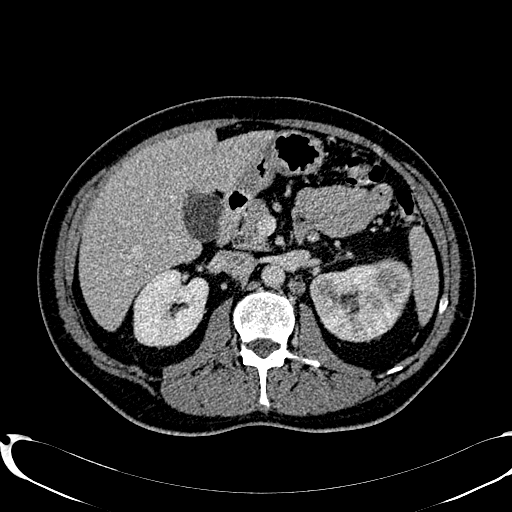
Picture 1: Axial slice of a contrast-enhanced CT (venous phase), soft-tissue window (W 300, L 70).
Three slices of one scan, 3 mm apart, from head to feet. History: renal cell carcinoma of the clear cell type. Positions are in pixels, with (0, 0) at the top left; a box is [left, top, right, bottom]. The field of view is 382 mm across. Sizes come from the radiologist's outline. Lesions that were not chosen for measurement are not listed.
Selected for measurement: A retroperitoneal lymph node is seen (14 × 11 mm, averaging 60 HU); box [290, 280, 306, 294].
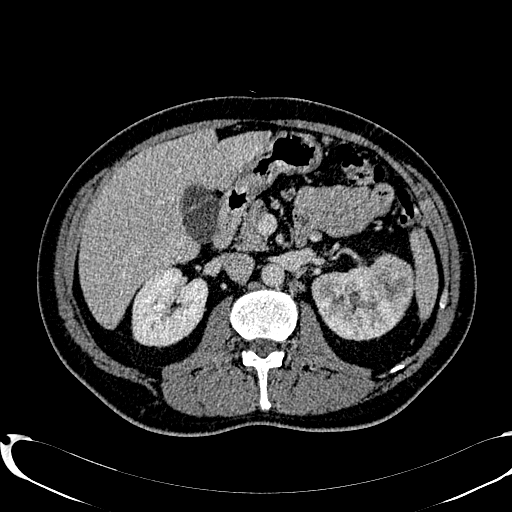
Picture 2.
A retroperitoneal lymph node is seen (9 mm in short axis, averaging 60 HU); box [293, 281, 304, 292].
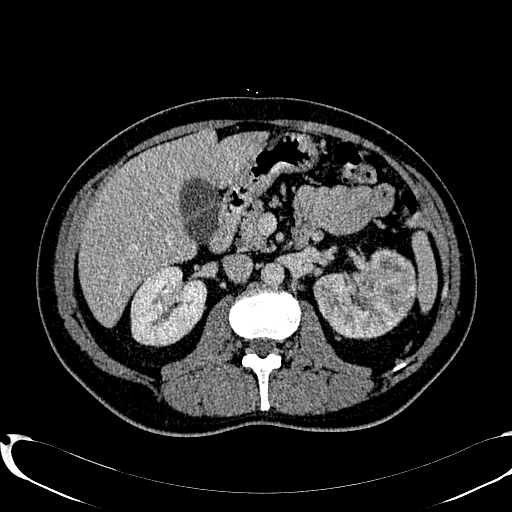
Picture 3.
The picture shows the edge of the retroperitoneal lymph node, 5 mm in short axis; box [296, 283, 303, 290]. The picture shows the edge of the outlined region in the left kidney, 23 × 16 mm; box [373, 268, 402, 291].